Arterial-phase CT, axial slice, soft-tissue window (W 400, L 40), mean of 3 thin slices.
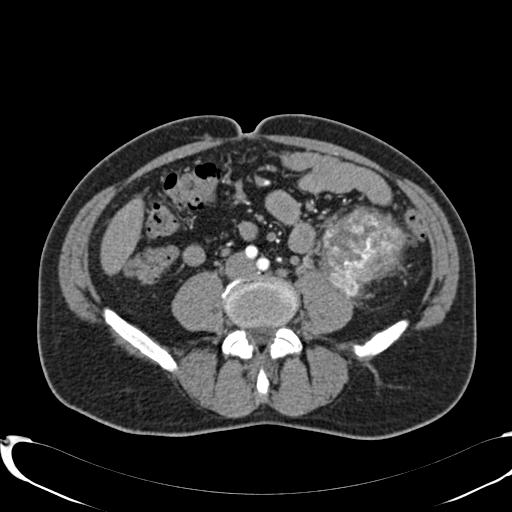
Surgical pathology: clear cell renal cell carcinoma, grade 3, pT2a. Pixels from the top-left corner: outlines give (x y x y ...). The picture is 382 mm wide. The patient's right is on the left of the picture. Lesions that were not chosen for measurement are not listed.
- Region outlined for the tumor in the left kidney: 69 × 59 mm, about 75 HU; outline (359 207 373 207 393 216 401 223 404 232 402 254 393 272 369 283 360 292 349 295 339 290 326 276 319 253 320 238 325 227 343 213)